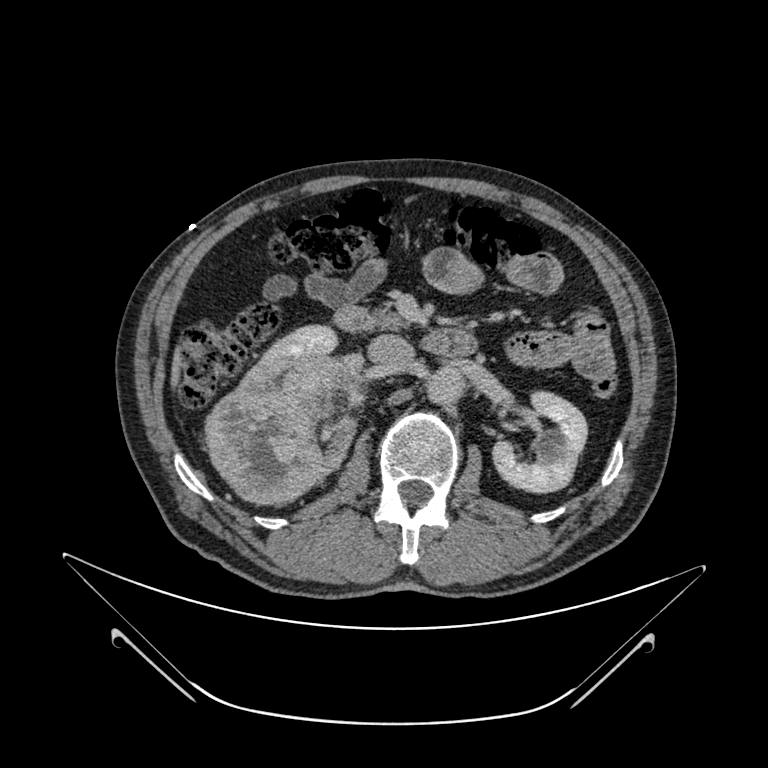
Axial slice of a contrast-enhanced CT (venous phase), soft-tissue window (W 400, L 50).
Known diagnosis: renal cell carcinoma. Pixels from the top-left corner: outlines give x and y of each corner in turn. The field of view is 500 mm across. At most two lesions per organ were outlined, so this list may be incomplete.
The outlined region in the right kidney is seen (108 × 86 mm, mean 70 HU); <outline>302 352 330 358 341 370 339 408 354 422 353 438 345 457 327 478 294 500 261 505 244 499 223 480 208 455 204 433 211 413 265 354</outline>. A left renal lesion is seen (26 mm in long axis, about 40 HU); <outline>550 429 559 429 566 435 568 440 567 456 562 464 557 466 543 465 539 463 536 457 535 441 537 435 542 431</outline>.